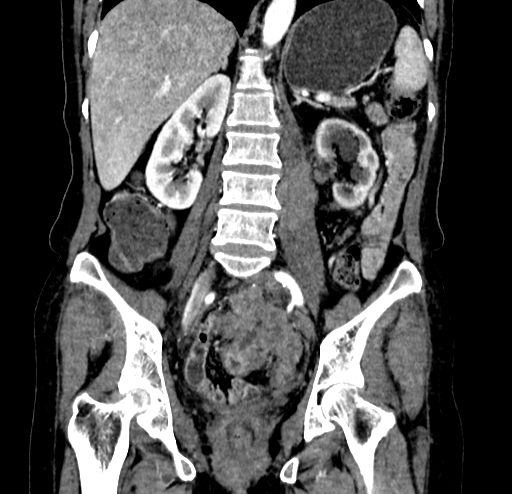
Coronal reformat of a contrast-enhanced CT, soft-tissue window.
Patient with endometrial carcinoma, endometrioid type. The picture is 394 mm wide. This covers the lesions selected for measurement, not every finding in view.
| Finding | Details |
|---|---|
| Mass in the pelvis | 7.0 × 5.0 cm |
| Edge of the mass in the retroperitoneum (part 1 of 2) | 1.3 cm in long axis |
| Edge of the mass in the retroperitoneum (part 2 of 2) | 5.4 cm in long axis |